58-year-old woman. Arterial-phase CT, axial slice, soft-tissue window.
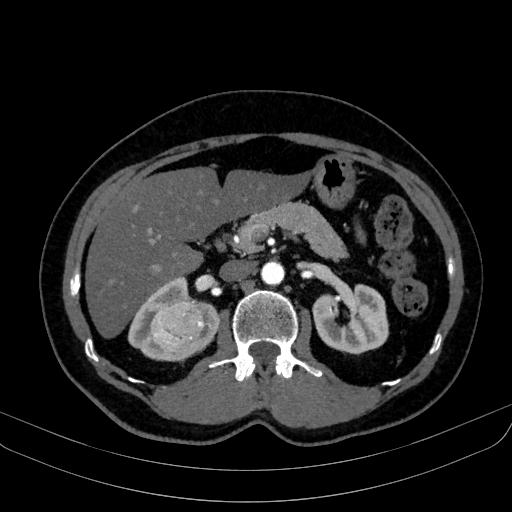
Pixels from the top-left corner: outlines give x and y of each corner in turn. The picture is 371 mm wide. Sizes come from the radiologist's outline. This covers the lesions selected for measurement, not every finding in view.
FINDINGS: Right renal mass: 3.2 × 2.4 cm; <outline>186 302 195 305 199 310 202 315 203 323 202 327 196 332 186 334 175 334 162 328 161 324 161 315 164 309 172 304</outline>.